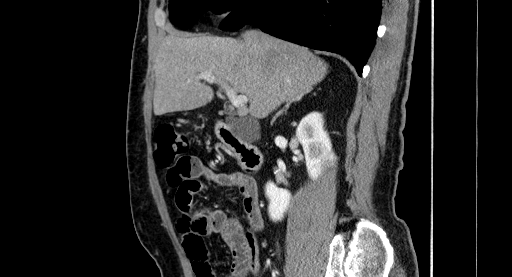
TECHNIQUE: Contrast-enhanced CT, sagittal reformat, soft-tissue window (W 350, L 50).
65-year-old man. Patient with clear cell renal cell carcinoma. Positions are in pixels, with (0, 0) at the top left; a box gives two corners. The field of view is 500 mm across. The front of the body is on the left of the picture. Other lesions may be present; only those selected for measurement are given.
FINDINGS:
1. The picture shows a portal lymph node, 10 mm in short axis, averaging 85 HU; box x1=237 y1=106 x2=247 y2=115.
2. The picture shows the outer part of the mass in the right kidney, 18 mm in long axis; box x1=317 y1=151 x2=334 y2=165.